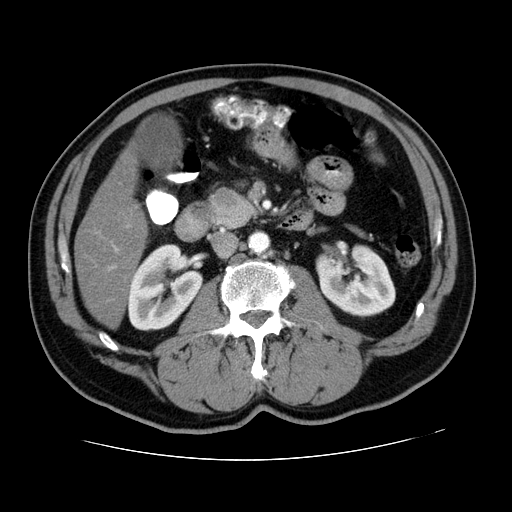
Picture 1: Axial slice of a contrast-enhanced CT, soft-tissue window (W 350, L 50).
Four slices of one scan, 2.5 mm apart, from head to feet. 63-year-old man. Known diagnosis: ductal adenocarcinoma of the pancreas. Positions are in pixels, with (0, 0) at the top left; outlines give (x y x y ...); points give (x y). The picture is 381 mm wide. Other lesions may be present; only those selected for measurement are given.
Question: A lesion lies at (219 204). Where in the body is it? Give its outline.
Answer: Mass in the head of the pancreas, 19 mm in long axis, averaging 70 HU; outline (220 188 225 188 233 191 238 200 237 205 224 209 218 208 214 202 214 195 216 190).
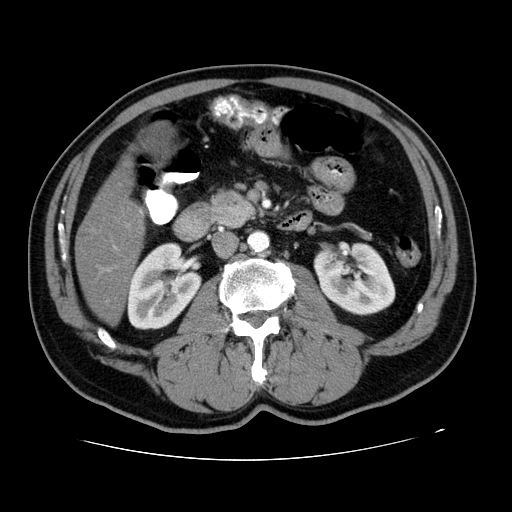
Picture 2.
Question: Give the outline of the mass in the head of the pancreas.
Answer: Outline (234 191 240 199 240 204 235 206 223 207 217 204 215 199 216 196 222 192), 19 × 13 mm, about 75 HU.
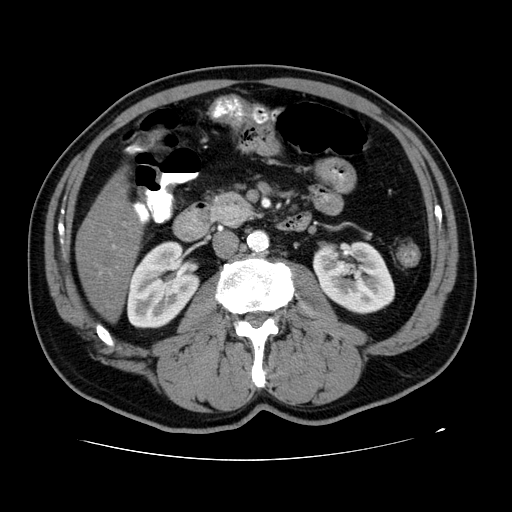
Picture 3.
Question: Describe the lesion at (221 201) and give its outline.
Answer: Mass in the head of the pancreas, 20 × 11 mm, averaging 85 HU; outline (233 192 240 196 242 203 239 206 224 206 217 203 217 198 223 194).
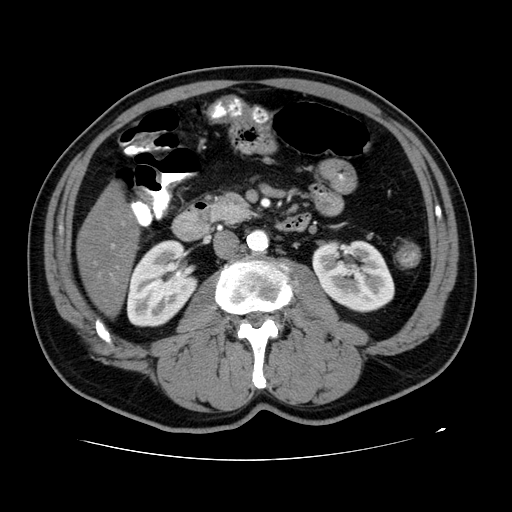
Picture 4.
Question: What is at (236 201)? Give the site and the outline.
Answer: Mass in the head of the pancreas, 18 × 9 mm, about 75 HU; outline (233 192 241 197 243 203 241 205 224 205 220 201 222 197).